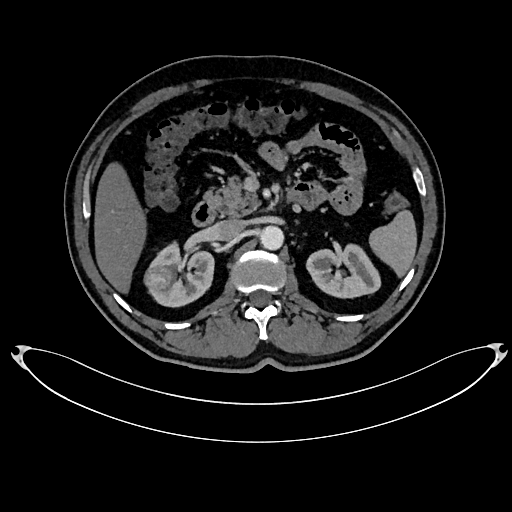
TECHNIQUE: Arterial-phase CT, axial slice, soft-tissue window (W 400, L 90).
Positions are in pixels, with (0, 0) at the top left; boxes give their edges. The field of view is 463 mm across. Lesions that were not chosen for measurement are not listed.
FINDINGS: Right renal mass: 2.5 cm in long axis, mean 105 HU; box (left=143, top=267, right=170, bottom=290).
IMPRESSION: Pathology of the right renal mass: clear cell RCC.